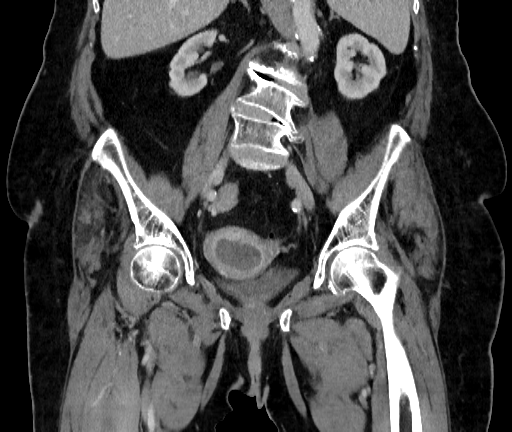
TECHNIQUE: Coronal reformat of a contrast-enhanced CT (venous phase), soft-tissue window (W 360, L 60).
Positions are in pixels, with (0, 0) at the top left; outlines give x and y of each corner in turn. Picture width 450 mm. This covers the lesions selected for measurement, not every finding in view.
FINDINGS: The tumor-bearing uterus is seen (67 × 47 mm, averaging 55 HU); <outline>234 225 250 229 264 244 278 246 279 251 254 281 229 279 218 274 205 257 205 237 219 227</outline>.
IMPRESSION: Pathology of the tumor in the uterus: endometrioid adenocarcinoma of the endometrium.